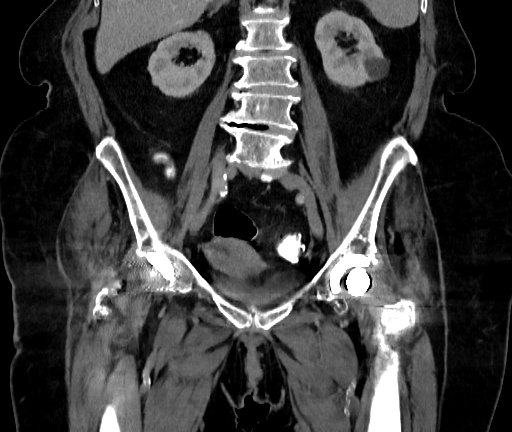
Coronal reformat of a venous-phase CT, soft-tissue window (W 400, L 90).
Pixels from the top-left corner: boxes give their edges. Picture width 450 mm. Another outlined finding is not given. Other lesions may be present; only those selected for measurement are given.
Uterus (wall and tumor together): 62 mm in long axis; box (left=202, top=237, right=269, bottom=279).
Pathology of the tumor in the uterus: endometrioid endometrial carcinoma.